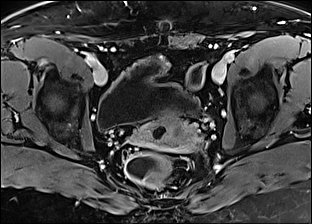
Post-contrast fat-suppressed T1-weighted MRI, axial slice.
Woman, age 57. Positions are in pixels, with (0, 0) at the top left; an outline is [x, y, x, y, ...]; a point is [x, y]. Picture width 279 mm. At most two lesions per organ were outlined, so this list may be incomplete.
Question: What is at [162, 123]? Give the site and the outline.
Answer: Uterus with the tumor inside it, 58 mm in long axis; outline [173, 109, 195, 131, 197, 143, 192, 148, 165, 147, 138, 141, 134, 132, 157, 119, 164, 111].
The tumor in the uterus proved to be endometrioid endometrial carcinoma.